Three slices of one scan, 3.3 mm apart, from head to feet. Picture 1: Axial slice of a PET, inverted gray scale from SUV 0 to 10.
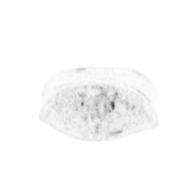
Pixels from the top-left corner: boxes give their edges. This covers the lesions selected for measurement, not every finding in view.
[{"finding": "pelvic lymph node", "details": "mean SUV about 5", "box": "(left=111, top=102, right=114, bottom=109)"}]
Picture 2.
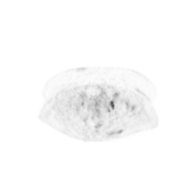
[{"finding": "pelvic lymph node", "details": "mean SUV about 5", "box": "(left=110, top=101, right=114, bottom=108)"}]
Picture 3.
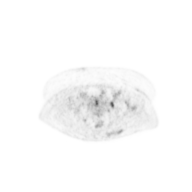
[{"finding": "uterine tumor", "details": "mean SUV about 5", "box": "(left=95, top=100, right=97, bottom=105)"}, {"finding": "pelvic lymph node", "details": "mean SUV about 5", "box": "(left=110, top=102, right=113, bottom=107)"}]
Pathology of the uterine tumor: endometrioid adenocarcinoma of the endometrium.